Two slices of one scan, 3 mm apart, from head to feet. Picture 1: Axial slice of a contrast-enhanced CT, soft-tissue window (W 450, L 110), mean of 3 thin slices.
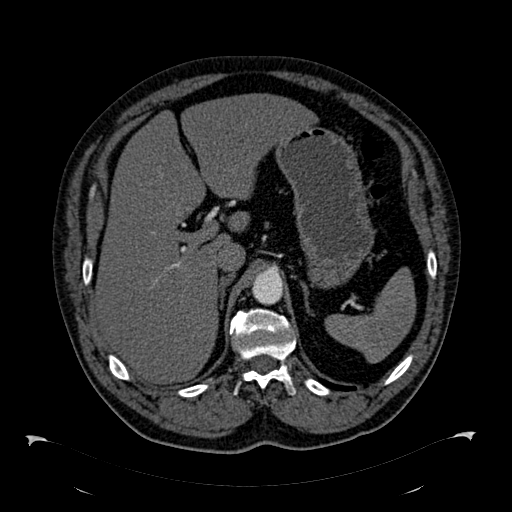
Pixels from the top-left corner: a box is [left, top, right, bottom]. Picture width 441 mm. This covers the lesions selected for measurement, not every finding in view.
Selected for measurement: A lesion in the right adrenal gland is seen (14 mm in long axis, about 25 HU); box [220, 273, 234, 287].
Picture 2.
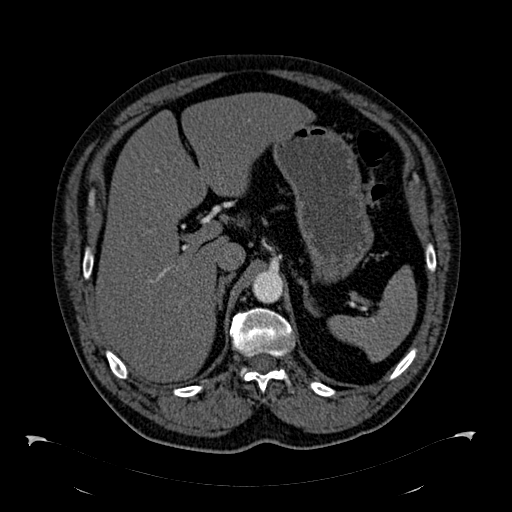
The picture shows a lesion in the right adrenal gland, 9 × 7 mm, about 35 HU; box [223, 275, 231, 283].